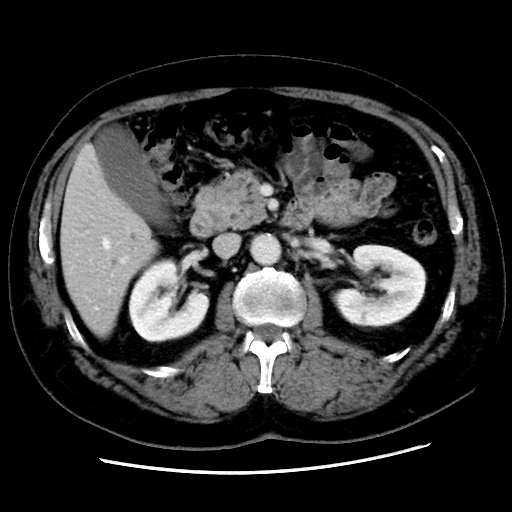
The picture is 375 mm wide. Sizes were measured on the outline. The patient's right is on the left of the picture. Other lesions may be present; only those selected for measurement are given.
- Mass in the head of the pancreas: 13 mm in long axis
Pathology of the mass in the head of the pancreas: pancreatic ductal adenocarcinoma.
Axial slice of a contrast-enhanced CT, soft-tissue window (W 300, L 70).